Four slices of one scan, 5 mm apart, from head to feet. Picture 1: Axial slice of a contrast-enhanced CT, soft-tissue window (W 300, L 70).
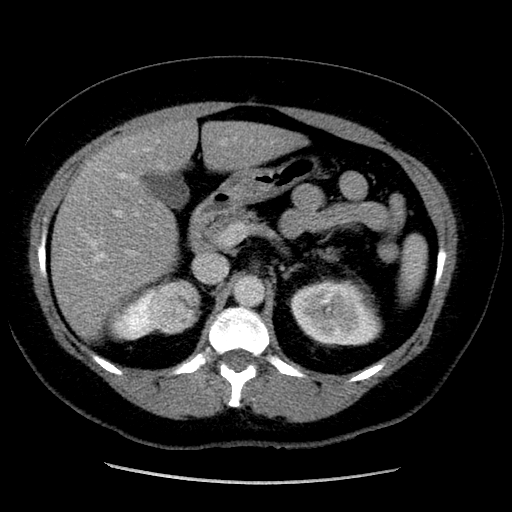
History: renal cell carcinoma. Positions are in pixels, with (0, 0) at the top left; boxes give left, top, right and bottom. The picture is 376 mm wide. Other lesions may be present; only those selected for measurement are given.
Right renal mass: 4.3 cm in long axis; <box>146 278 201 334</box>.
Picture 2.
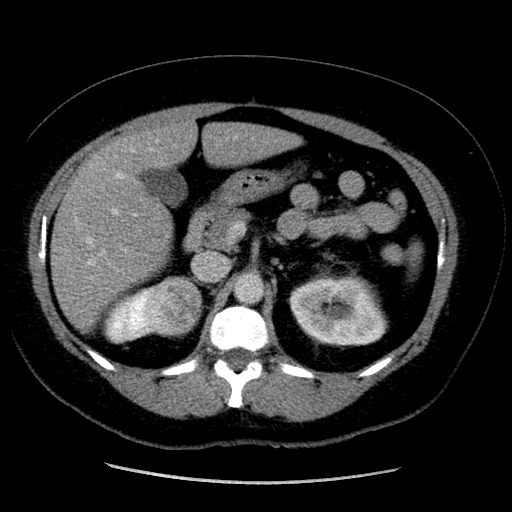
The picture shows a right renal mass, 4.7 cm in long axis; <box>144 275 202 335</box>.
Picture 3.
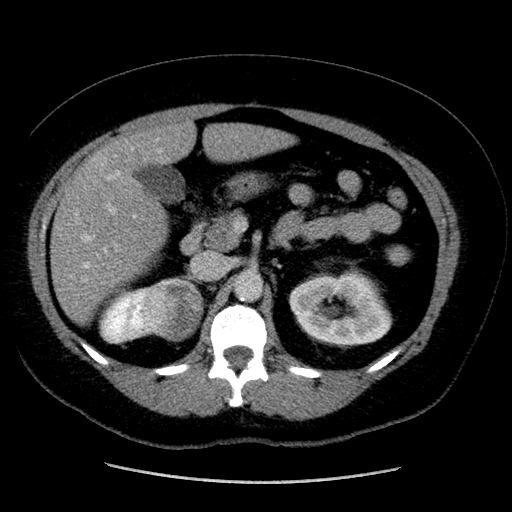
A right renal mass is seen (4.9 × 4.6 cm); <box>140 277 202 340</box>.
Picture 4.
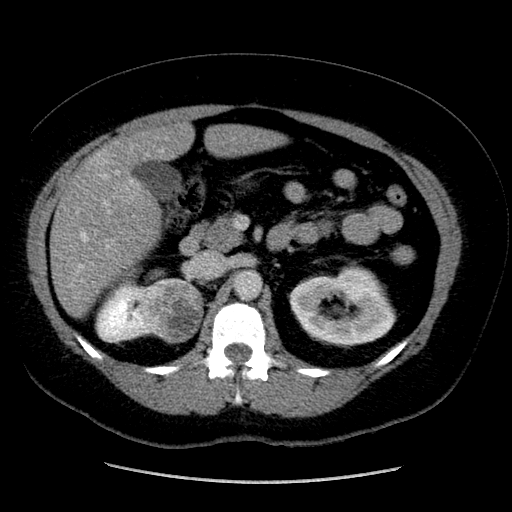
The picture shows the edge of the hepatic lesion, 1.6 × 1.3 cm; <box>126 178 142 198</box>. A right renal mass is seen (4.8 cm in long axis); <box>140 278 202 341</box>.